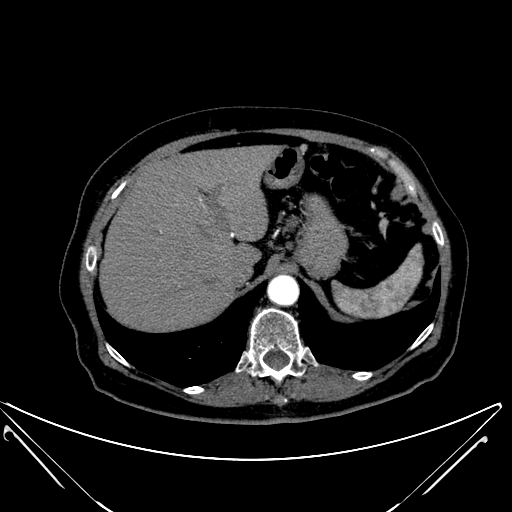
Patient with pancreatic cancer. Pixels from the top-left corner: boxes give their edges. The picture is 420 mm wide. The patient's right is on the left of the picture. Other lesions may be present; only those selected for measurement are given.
[{"finding": "perigastric lymph node", "details": "10 mm in short axis", "box": "(left=285, top=219, right=298, bottom=232)"}]
Axial slice of a contrast-enhanced CT, soft-tissue window.